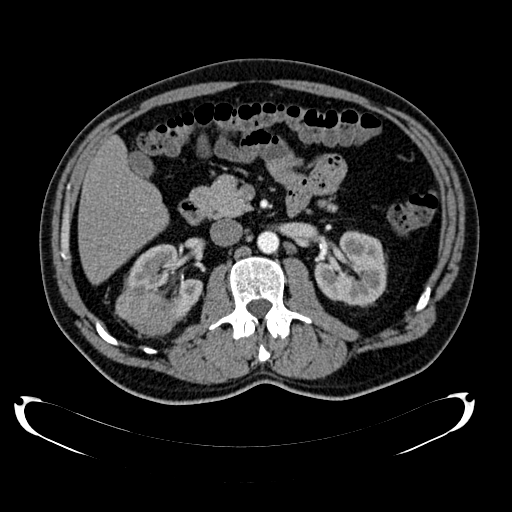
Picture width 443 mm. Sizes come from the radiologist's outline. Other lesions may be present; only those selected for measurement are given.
FINDINGS: Mass in the right kidney: 5.5 cm in long axis, mean 60 HU.
IMPRESSION: The mass in the right kidney proved to be clear cell renal cell carcinoma.
Arterial-phase CT, axial slice, soft-tissue window (W 350, L 50), mean of 3 thin slices.